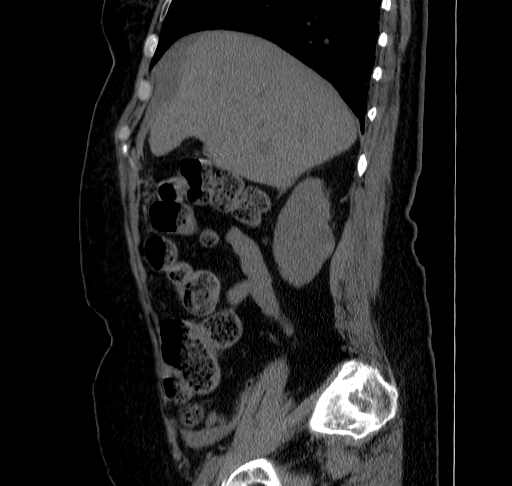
Sagittal reformat of a CT without IV contrast, soft-tissue window (W 400, L 90).
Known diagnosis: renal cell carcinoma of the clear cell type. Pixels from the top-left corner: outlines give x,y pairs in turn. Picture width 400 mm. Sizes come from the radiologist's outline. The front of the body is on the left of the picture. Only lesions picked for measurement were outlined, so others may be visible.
[{"finding": "outlined region in the right kidney", "outline": "(311,235,333,235,333,237,329,239,332,248,329,253,316,253,307,237)"}]